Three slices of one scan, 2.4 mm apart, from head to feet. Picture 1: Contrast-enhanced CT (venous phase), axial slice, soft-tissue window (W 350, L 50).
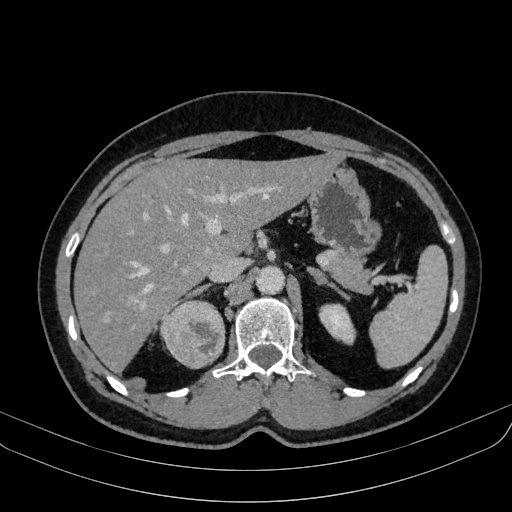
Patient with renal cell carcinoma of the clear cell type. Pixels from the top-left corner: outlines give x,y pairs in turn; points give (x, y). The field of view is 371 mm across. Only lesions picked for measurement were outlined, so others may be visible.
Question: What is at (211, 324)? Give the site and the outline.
Answer: Right renal mass, 50 × 44 mm, averaging 80 HU; outline (193,300,213,305,220,314,224,328,224,342,219,355,207,365,196,368,180,363,169,352,164,339,165,326,174,309).
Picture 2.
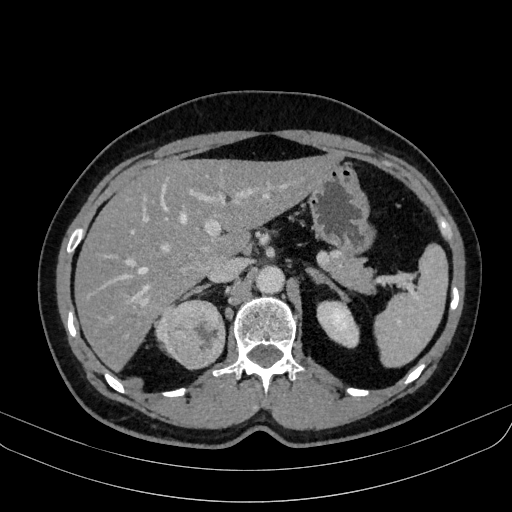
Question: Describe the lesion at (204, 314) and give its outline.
Answer: Right renal mass, 51 × 44 mm, about 85 HU; outline (189,300,202,300,214,306,222,318,224,327,223,346,219,355,210,364,198,368,189,368,180,364,167,348,164,338,166,321,172,310,179,304).
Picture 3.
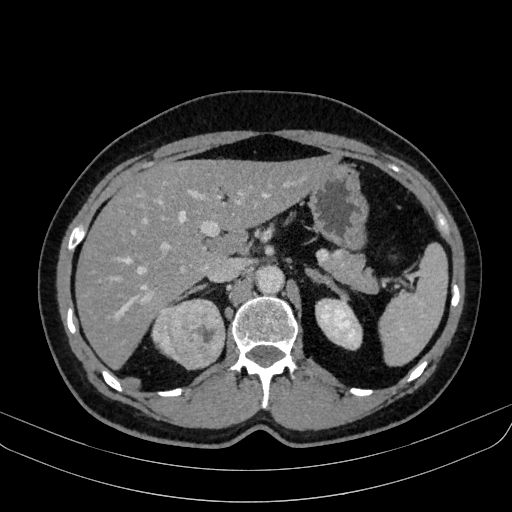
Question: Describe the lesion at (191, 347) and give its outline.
Answer: Right renal mass, 50 × 44 mm, about 90 HU; outline (189,300,205,301,214,306,222,318,224,328,220,354,213,362,200,368,189,368,178,363,170,352,165,340,165,324,169,312,175,305).